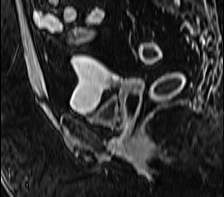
Sagittal reformat of a fat-suppressed T1-weighted MRI.
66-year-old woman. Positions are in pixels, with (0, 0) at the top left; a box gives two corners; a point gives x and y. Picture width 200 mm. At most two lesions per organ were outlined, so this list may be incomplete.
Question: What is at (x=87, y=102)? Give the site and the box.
Answer: Tumor-bearing uterus, 55 × 34 mm; box x1=70 y1=56 x2=114 y2=115.
Pathology of the tumor in the uterus: endometrial carcinoma, endometrioid type.